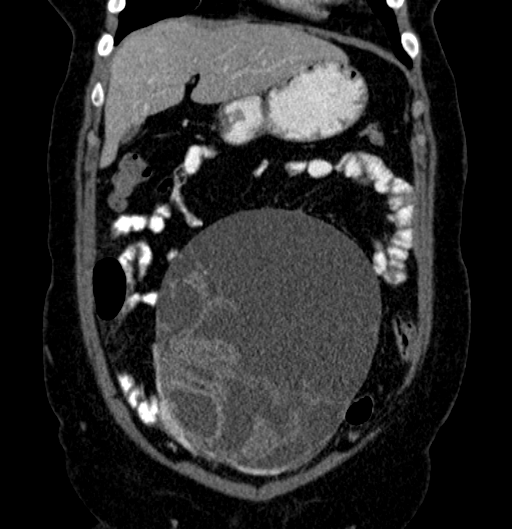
Contrast-enhanced CT (venous phase), coronal reformat, soft-tissue window (W 450, L 110).
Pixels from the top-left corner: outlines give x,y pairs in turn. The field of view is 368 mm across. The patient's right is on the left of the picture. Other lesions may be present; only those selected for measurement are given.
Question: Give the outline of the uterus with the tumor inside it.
Answer: Outline (251,209,283,209,306,214,345,234,345,236,363,253,371,267,380,304,378,320,380,322,372,360,361,386,347,405,340,424,314,457,299,467,278,474,256,474,212,458,201,458,200,455,185,449,170,439,171,437,168,436,158,417,162,410,158,408,161,407,161,401,157,398,159,397,156,396,158,391,153,356,157,302,166,274,189,242,202,230,227,216), 19.4 cm in long axis.
The tumor in the uterus proved to be endometrial carcinoma, endometrioid type.